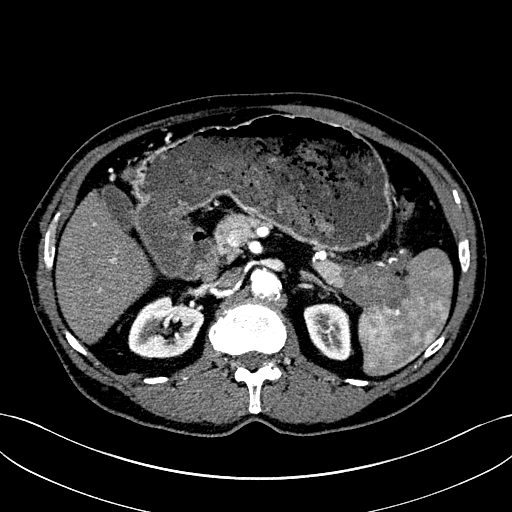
Axial slice of an arterial-phase CT, soft-tissue window (W 300, L 70).
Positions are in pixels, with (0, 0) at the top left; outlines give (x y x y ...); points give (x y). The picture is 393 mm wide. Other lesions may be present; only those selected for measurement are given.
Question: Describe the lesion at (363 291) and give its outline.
Answer: Mass in the tail of the pancreas, 52 × 39 mm, about 60 HU; outline (403 256 401 275 405 291 401 303 391 305 357 301 347 295 348 279 342 272 346 268).
Pathology of the mass in the tail of the pancreas: pancreatic ductal adenocarcinoma.